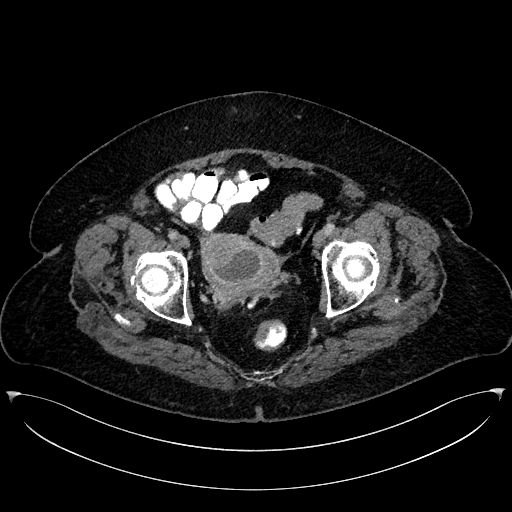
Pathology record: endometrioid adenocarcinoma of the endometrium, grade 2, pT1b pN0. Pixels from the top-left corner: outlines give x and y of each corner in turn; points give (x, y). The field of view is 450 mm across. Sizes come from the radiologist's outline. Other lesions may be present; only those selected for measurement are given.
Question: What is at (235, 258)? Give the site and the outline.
Answer: Uterus with the tumor inside it, 76 mm in long axis, averaging 60 HU; <outline>218 232 239 234 253 240 278 258 280 270 277 281 270 288 233 303 219 300 202 269 199 252 201 241 209 234</outline>.
Axial slice of a venous-phase CT, soft-tissue window (W 360, L 60).